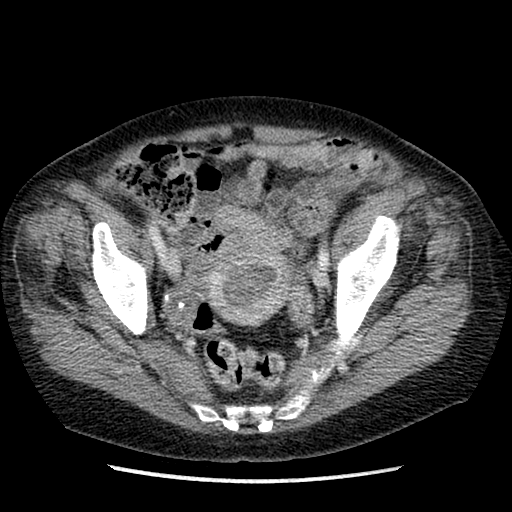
Contrast-enhanced CT (venous phase), axial slice, soft-tissue window (W 350, L 50).
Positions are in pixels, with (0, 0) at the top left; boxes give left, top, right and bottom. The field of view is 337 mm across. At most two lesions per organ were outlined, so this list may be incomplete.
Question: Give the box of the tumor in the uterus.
Answer: <box>219 260 281 313</box>, 45 mm in long axis, mean 60 HU.
The tumor in the uterus proved to be endometrioid adenocarcinoma of the endometrium.